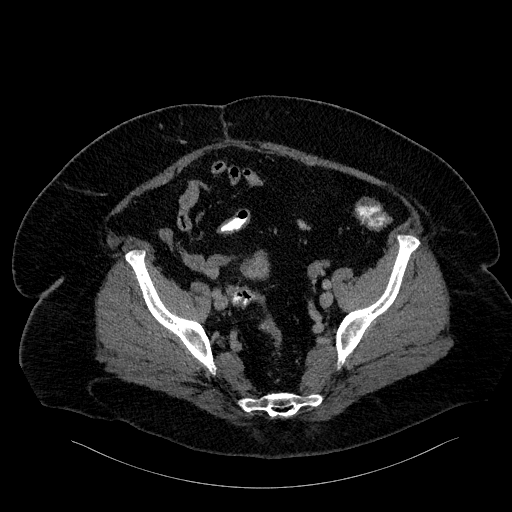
Picture 1: Axial slice of a CT, soft-tissue window (W 400, L 90).
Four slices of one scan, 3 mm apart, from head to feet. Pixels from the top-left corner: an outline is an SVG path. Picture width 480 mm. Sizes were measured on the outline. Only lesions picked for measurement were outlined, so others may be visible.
- Outer part of the uterus: 30 mm in long axis; outline M258 251H264L267 253L270 264V270L265 279L254 280L243 274L240 269L242 260L250 258Z
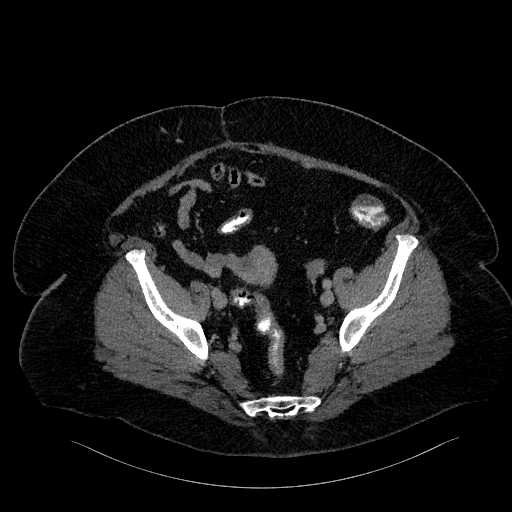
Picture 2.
- Edge of the uterus: 47 × 38 mm; outline M263 245L272 253L276 262V272L270 284L263 286L255 285L244 281L234 273L228 264L229 259L232 256H244L255 246Z
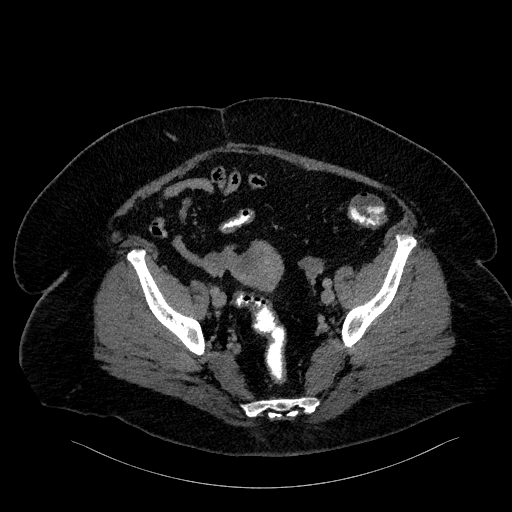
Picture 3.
- Edge of the uterus: 56 mm in long axis; outline M260 240L268 242L276 250L283 267L274 289L270 291H260L241 283L226 269V256L230 253H243L254 241Z
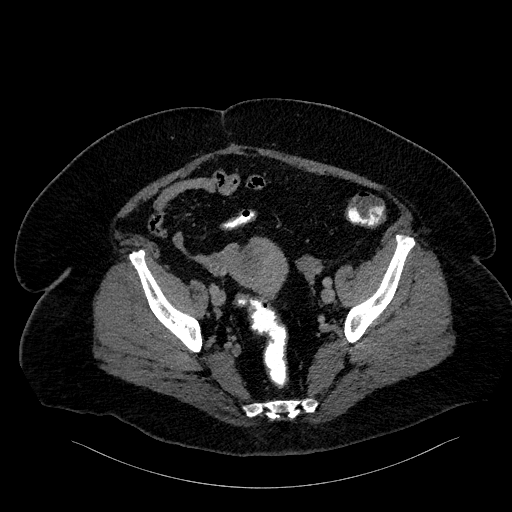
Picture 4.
- Uterus: 61 mm in long axis, averaging 65 HU; outline M256 236L266 237L276 243L287 262L286 276L273 298H267L259 292L244 286L230 275L228 270V262L231 256L243 252Z